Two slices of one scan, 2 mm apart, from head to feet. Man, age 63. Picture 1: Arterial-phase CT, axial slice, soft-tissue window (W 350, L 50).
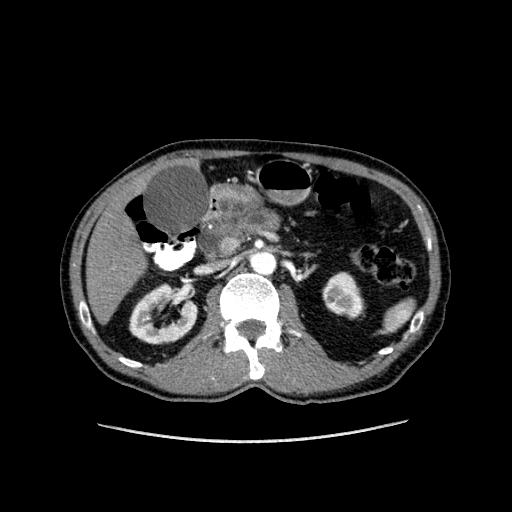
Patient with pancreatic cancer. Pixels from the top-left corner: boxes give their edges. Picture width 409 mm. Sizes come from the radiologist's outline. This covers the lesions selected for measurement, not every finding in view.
Selected for measurement: Pancreatic mass: 35 mm in long axis; box (left=219, top=195, right=260, bottom=226).
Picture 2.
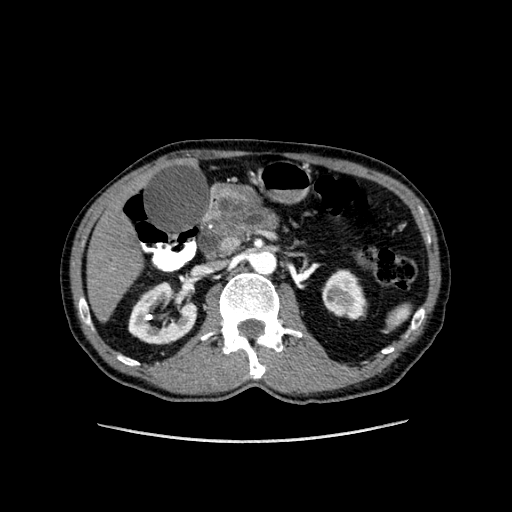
A pancreatic mass is seen (34 × 30 mm); box (left=214, top=194, right=253, bottom=230).